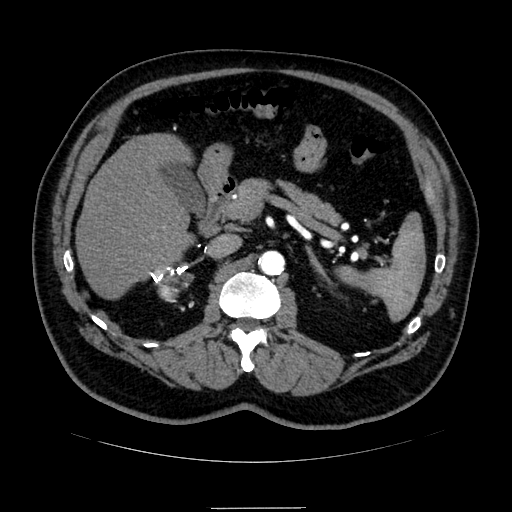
Picture 1: Contrast-enhanced CT (arterial phase), axial slice, soft-tissue window.
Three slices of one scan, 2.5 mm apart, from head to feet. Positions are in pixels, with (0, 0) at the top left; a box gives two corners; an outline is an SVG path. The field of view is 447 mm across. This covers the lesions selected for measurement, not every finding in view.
[{"finding": "outer part of the region outlined for the mass in the right kidney", "box": "x1=160 y1=285 x2=170 y2=296"}]
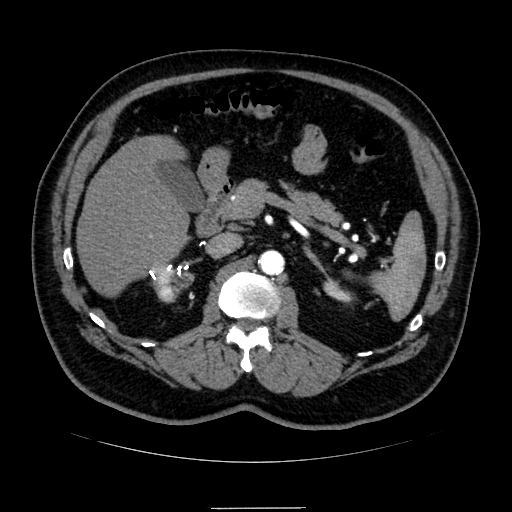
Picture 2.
[{"finding": "region outlined for the mass in the right kidney", "outline": "M163 271H166L169 275V284L173 293L172 298L168 300L162 299L160 294L158 279Z"}]
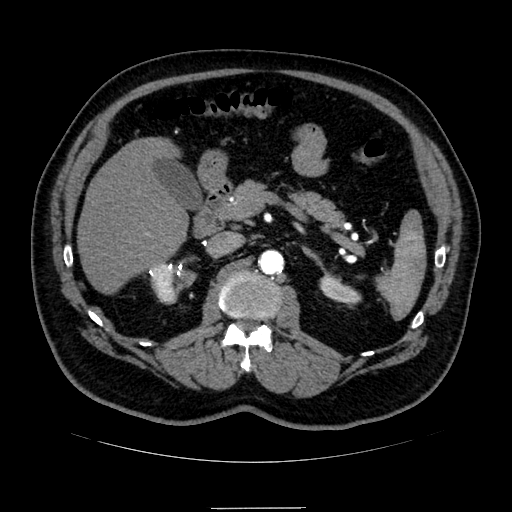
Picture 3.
[{"finding": "region outlined for the mass in the right kidney", "outline": "M161 265H166L171 275V287L174 295L173 299L171 300H164L160 297L156 286L154 271L157 266Z"}]
Tissue diagnosis of the mass in the right kidney: clear cell renal cell carcinoma.